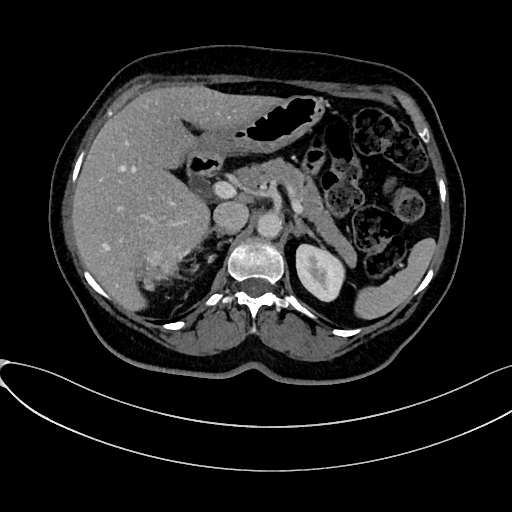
Axial slice of a venous-phase CT, soft-tissue window (W 450, L 110).
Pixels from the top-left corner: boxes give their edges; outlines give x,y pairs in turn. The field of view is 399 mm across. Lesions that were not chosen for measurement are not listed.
Measured lesions:
- Edge of the tumor in the right kidney: 41 mm in long axis; outline (172,245,180,248,181,255,177,269,167,279,140,280,137,278,136,263,142,250,152,247,159,248)
- Lesion in the left adrenal gland: 8 × 4 mm; box (left=294, top=226, right=299, bottom=236)